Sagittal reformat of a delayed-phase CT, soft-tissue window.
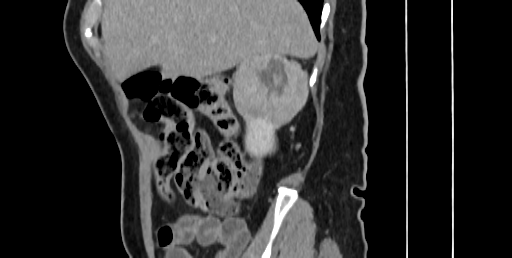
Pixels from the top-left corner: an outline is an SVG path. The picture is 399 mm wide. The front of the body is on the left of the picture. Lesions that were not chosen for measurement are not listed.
A right renal mass is seen (61 × 59 mm); outline M276 54L293 62L303 71L307 86L305 101L295 116L282 126H274L257 116L243 115L235 107L233 77L239 65L247 58Z.
The right renal mass proved to be clear cell RCC.